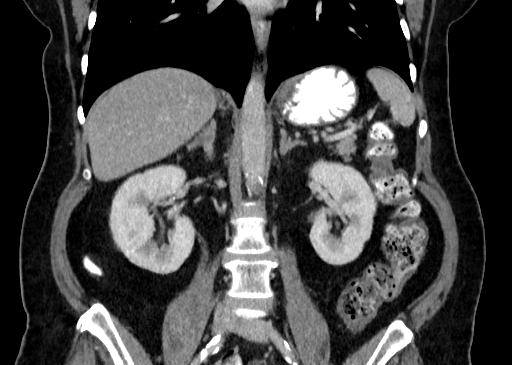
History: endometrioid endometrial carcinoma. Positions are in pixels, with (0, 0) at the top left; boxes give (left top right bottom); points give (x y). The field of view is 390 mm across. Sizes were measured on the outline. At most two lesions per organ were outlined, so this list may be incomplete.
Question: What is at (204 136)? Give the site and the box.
Answer: Right adrenal mass, 17 × 12 mm, averaging 55 HU; box (194 125 213 143).
Contrast-enhanced CT (venous phase), coronal reformat, soft-tissue window (W 360, L 60).